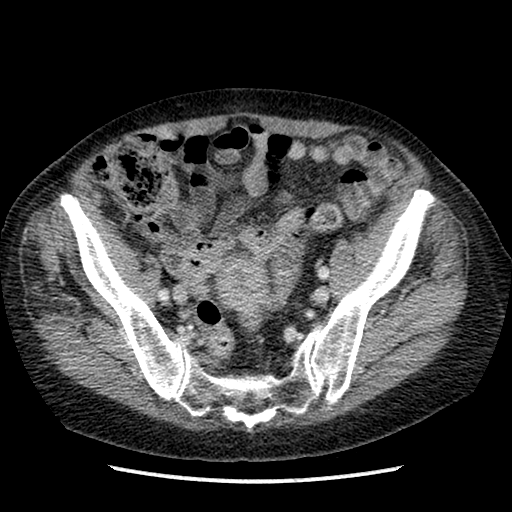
Picture 1: Axial slice of a contrast-enhanced CT (venous phase), soft-tissue window.
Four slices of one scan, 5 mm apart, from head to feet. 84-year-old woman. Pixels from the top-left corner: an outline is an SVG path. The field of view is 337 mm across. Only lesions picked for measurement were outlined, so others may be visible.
FINDINGS: Edge of the tumor in the uterus: 1.9 × 1.7 cm; outline M235 265H243L251 272L253 283L251 288L243 292L235 290L227 282L228 271Z.
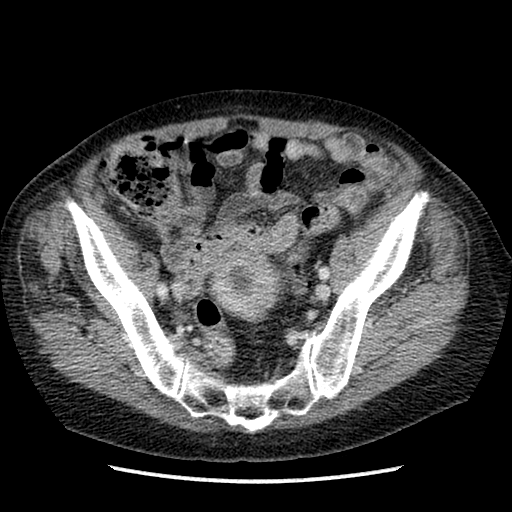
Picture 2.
FINDINGS: The picture shows a tumor in the uterus, 2.5 × 2.5 cm; outline M249 262L256 265L258 269L259 285L258 289L250 296L236 297L227 289L224 282V273L226 268L232 263Z.
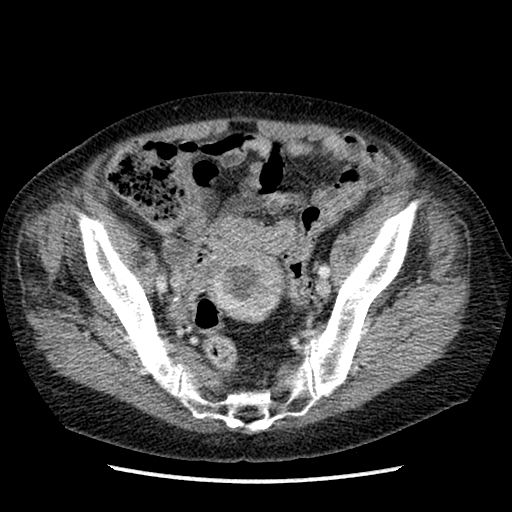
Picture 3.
FINDINGS: The picture shows a tumor in the uterus, 3.1 cm in long axis; outline M250 262L260 266L264 270L265 284L249 303L234 304L228 301L223 293L221 274L224 267L231 263Z.
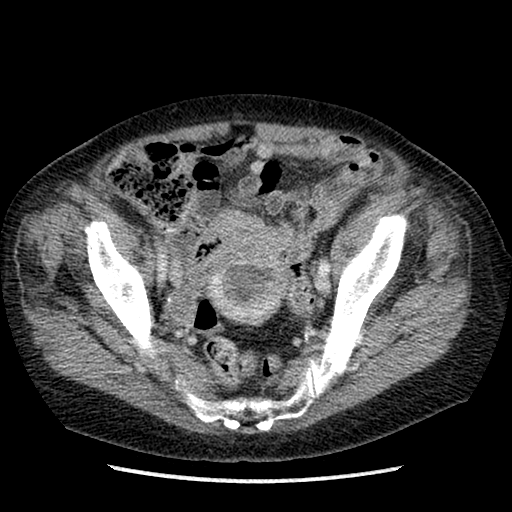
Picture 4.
FINDINGS: A tumor in the uterus is seen (4.2 × 3.2 cm); outline M234 262H256L276 268L278 272L277 280L254 305L247 309L237 310L225 304L221 296V281L224 268L228 264Z.
IMPRESSION: Tissue diagnosis of the tumor in the uterus: endometrial carcinoma, endometrioid type.